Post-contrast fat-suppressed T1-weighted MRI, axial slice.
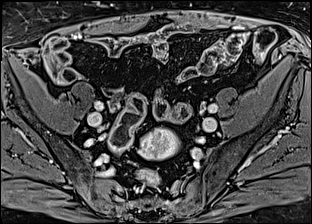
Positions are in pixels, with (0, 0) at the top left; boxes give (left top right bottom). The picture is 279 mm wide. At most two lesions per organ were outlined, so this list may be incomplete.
- Uterus: 40 × 30 mm; box (138 126 181 160)